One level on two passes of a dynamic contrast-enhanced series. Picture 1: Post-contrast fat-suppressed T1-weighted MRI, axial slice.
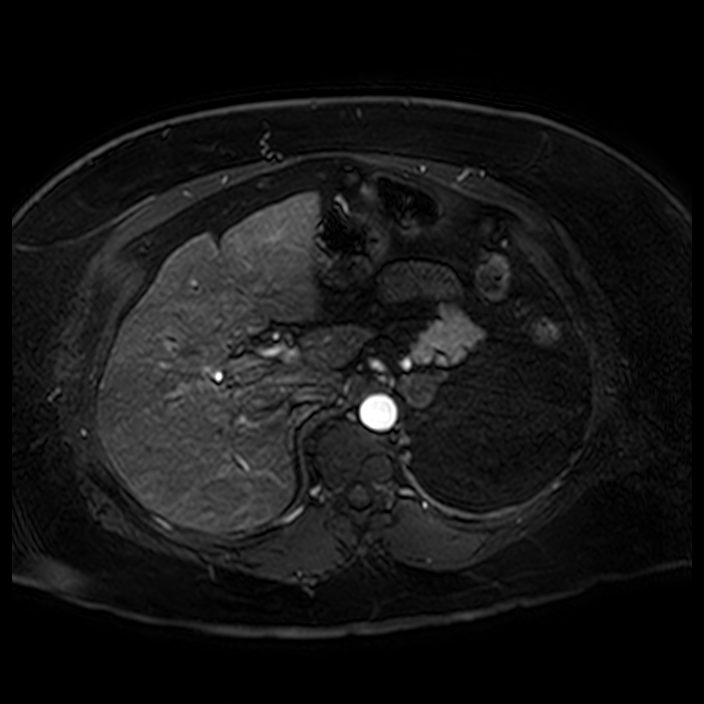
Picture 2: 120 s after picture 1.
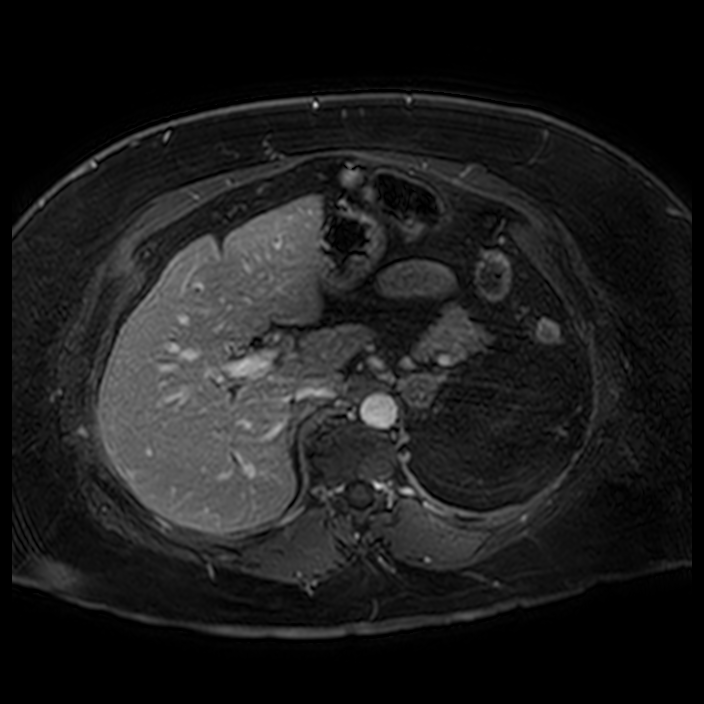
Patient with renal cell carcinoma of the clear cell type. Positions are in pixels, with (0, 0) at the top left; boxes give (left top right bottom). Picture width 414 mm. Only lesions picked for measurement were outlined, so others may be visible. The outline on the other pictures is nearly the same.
- Lesion in the left adrenal gland: 2.1 cm in long axis; box (401 374 435 407)
Compared with picture 1, the lesion in the left adrenal gland has a signal of 1.2× on picture 2.